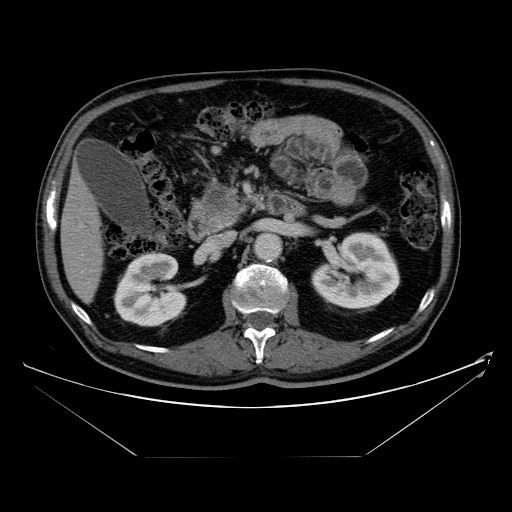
Picture 1: Axial slice of a contrast-enhanced CT, soft-tissue window (W 400, L 90).
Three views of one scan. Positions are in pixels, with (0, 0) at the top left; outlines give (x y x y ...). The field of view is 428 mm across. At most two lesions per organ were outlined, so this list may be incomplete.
FINDINGS: A mass in the head of the pancreas is seen (3.5 × 3.2 cm); outline (222 185 229 187 241 206 239 217 228 223 210 220 206 218 203 212 202 197 208 189 214 186).
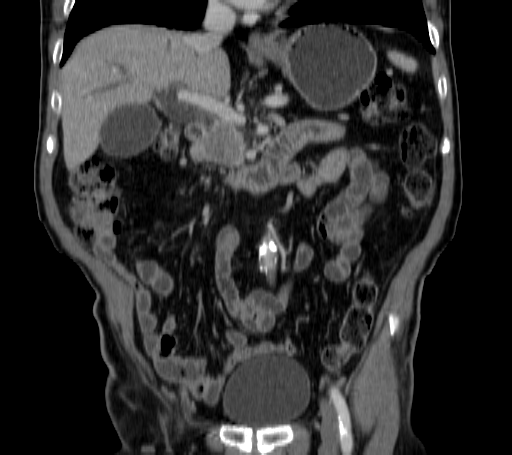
Picture 2: Contrast-enhanced CT, coronal reformat, soft-tissue window.
FINDINGS: Mass in the head of the pancreas: 4.2 × 4.0 cm; outline (220 123 230 123 236 126 235 130 243 135 241 142 243 148 243 156 241 159 243 163 235 167 224 167 216 161 200 160 199 156 207 150 202 146 204 142 202 138 214 130 211 126).
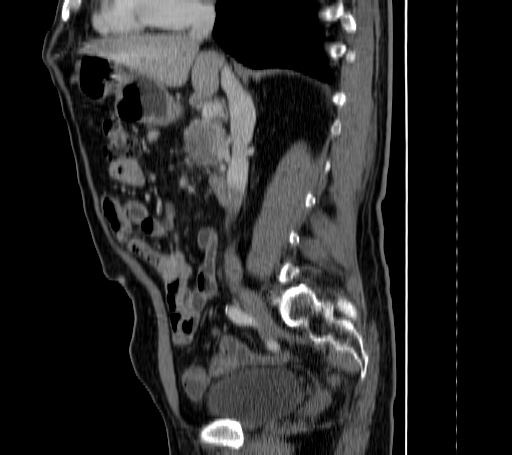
Picture 3: Contrast-enhanced CT, sagittal reformat, soft-tissue window (W 400, L 90).
FINDINGS: The picture shows a mass in the head of the pancreas, 4.3 × 3.2 cm; outline (190 120 201 120 205 123 211 123 225 138 223 148 218 150 216 153 219 160 217 163 209 167 204 166 191 157 186 149 184 136 191 124).
Whole mass in the head of the pancreas: 3.8 × 3.2 × 4.0 cm (long axis, short axis, height); volume about 21 mL.
IMPRESSION: Tissue diagnosis of the mass in the head of the pancreas: pancreatic ductal adenocarcinoma.